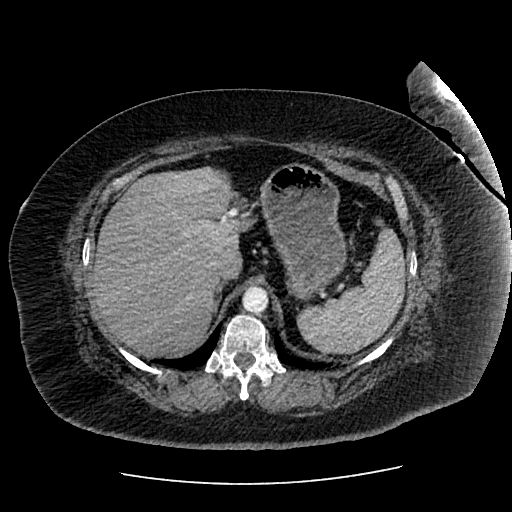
Axial slice of a contrast-enhanced CT, soft-tissue window (W 350, L 50).
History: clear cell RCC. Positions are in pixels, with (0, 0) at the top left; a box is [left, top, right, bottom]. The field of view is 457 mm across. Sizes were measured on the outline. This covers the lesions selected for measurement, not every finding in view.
A lesion in the right adrenal gland is seen (16 mm in long axis, averaging 0 HU); box [210, 288, 221, 304].